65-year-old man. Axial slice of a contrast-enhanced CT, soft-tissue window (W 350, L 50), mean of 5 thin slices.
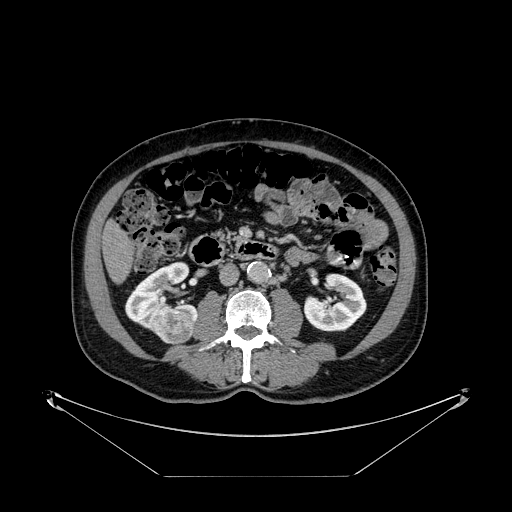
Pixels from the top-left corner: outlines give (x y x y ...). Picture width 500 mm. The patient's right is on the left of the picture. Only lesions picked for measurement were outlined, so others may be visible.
Measured lesion: A right renal mass is seen (4.4 cm in long axis, mean 105 HU); outline (160 307 169 307 190 314 193 320 190 336 185 341 175 343 161 340 150 325 153 311).
Pathology of the right renal mass: renal cell carcinoma of the clear cell type.